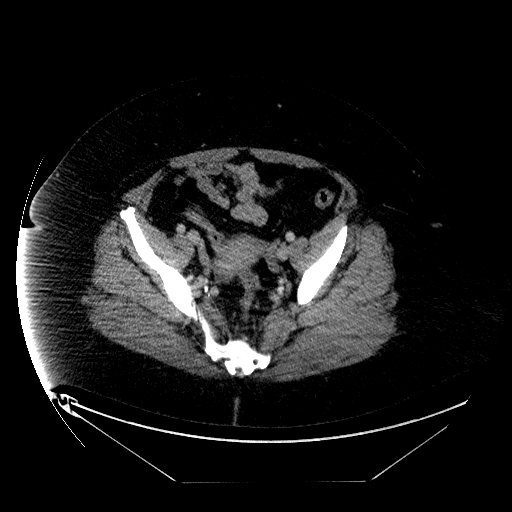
Picture 1: Contrast-enhanced CT, axial slice, soft-tissue window (W 300, L 70).
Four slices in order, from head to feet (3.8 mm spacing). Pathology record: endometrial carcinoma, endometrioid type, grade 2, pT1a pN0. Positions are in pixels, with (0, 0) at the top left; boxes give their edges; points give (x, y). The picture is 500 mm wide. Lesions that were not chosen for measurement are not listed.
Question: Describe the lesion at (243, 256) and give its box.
Answer: Outer part of the uterine tumor, 20 mm in long axis; box (left=236, top=241, right=255, bottom=260).
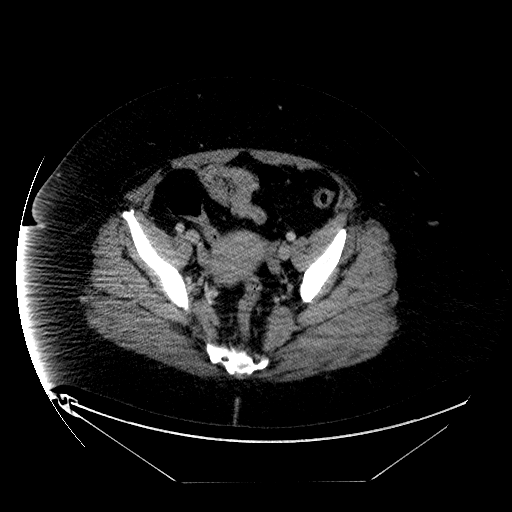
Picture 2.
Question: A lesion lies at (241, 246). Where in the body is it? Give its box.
Answer: Outer part of the uterine tumor, 25 × 24 mm; box (left=232, top=239, right=256, bottom=263).
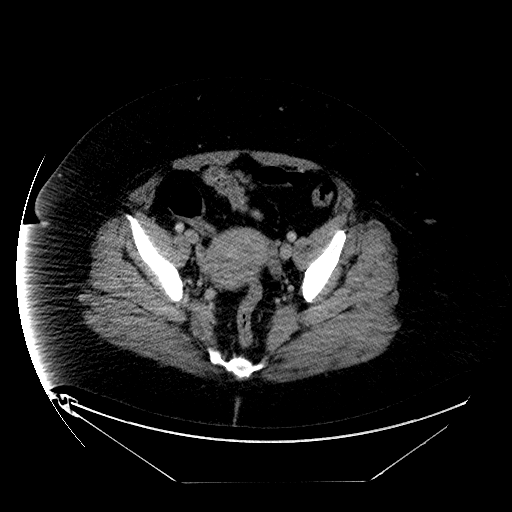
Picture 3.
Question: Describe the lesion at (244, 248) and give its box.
Answer: Edge of the uterine tumor, 28 mm in long axis; box (left=230, top=238, right=257, bottom=264).
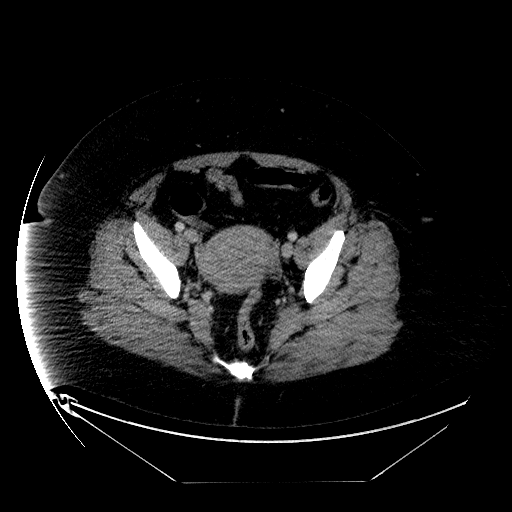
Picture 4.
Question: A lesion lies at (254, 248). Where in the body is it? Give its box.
Answer: Uterine tumor, 39 × 37 mm, averaging 65 HU; box (left=222, top=236, right=260, bottom=271).